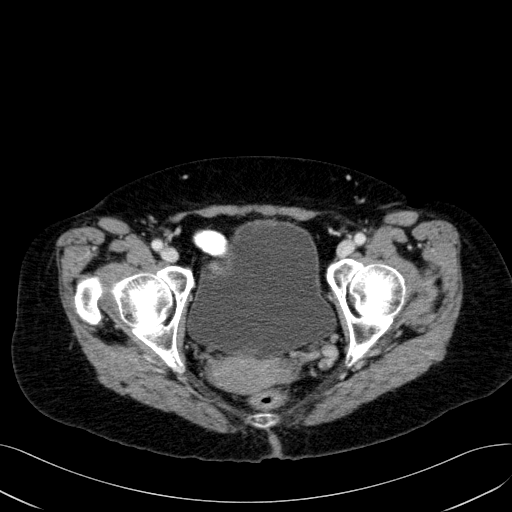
CT, axial slice, soft-tissue window (W 350, L 50).
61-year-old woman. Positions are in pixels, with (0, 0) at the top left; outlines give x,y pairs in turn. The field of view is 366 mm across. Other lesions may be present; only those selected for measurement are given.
The outlined region in the uterus is seen (53 × 26 mm, mean 70 HU); outline (243,358,273,360,280,364,282,374,276,383,254,393,239,393,215,385,210,380,209,372,217,361).
Pathology of the tumor in the uterus: endometrioid adenocarcinoma of the endometrium.